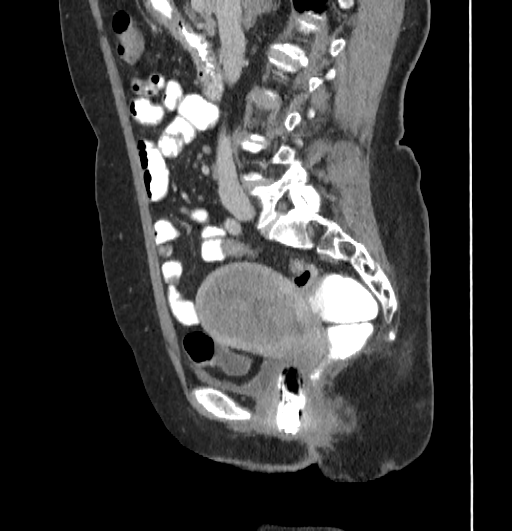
Sagittal reformat of a contrast-enhanced CT (venous phase), soft-tissue window.
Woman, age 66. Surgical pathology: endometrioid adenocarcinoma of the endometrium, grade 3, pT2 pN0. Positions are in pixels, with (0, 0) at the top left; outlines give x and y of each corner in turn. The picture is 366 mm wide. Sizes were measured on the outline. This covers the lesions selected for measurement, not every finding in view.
[{"finding": "uterus with the tumor inside it", "details": "94 × 63 mm", "outline": "<outline>224 264 262 264 299 290 315 326 322 332 310 345 287 360 265 358 214 339 198 316 196 294 207 275</outline>"}]